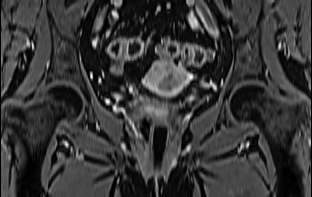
TECHNIQUE: Post-contrast fat-suppressed T1-weighted MRI, coronal reformat.
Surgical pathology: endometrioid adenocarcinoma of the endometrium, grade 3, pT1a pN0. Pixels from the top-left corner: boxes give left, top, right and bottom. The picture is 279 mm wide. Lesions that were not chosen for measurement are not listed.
FINDINGS: Tumor in the uterus: 32 mm in long axis; <box>151 60 179 93</box>.